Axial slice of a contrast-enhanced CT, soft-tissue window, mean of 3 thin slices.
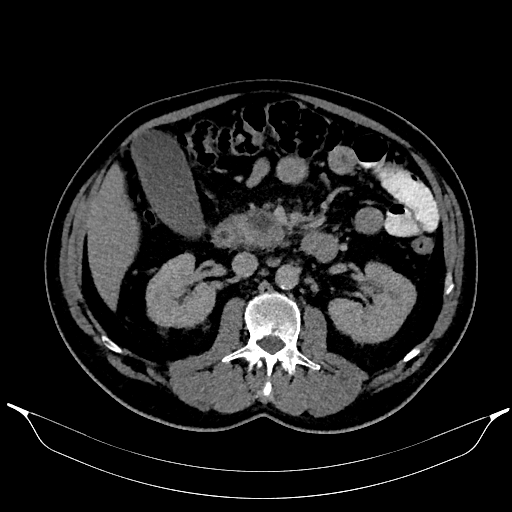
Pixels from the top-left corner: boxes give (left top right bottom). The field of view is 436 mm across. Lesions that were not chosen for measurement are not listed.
FINDINGS: A pancreatic head mass is seen (3.1 × 1.9 cm); box (247 209 281 233).
IMPRESSION: Pathology of the pancreatic head mass: pancreatic ductal adenocarcinoma.